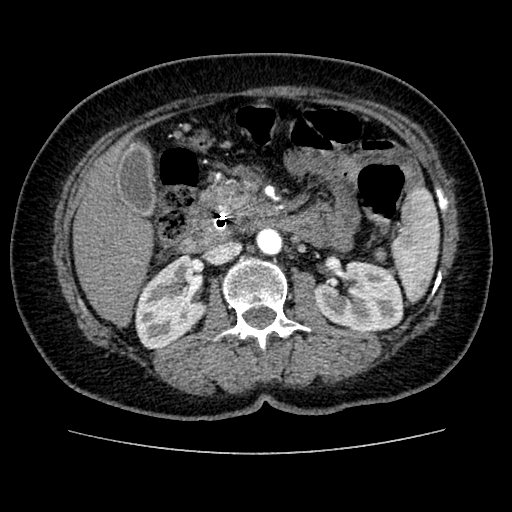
Arterial-phase CT, axial slice, soft-tissue window (W 350, L 50).
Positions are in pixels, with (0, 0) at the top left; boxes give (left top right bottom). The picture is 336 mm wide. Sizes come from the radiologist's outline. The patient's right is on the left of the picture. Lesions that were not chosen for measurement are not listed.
A tumor in the head of the pancreas is seen (21 × 20 mm, about 20 HU); box (226 209 254 238).
Pathology of the tumor in the head of the pancreas: pancreatic ductal adenocarcinoma.